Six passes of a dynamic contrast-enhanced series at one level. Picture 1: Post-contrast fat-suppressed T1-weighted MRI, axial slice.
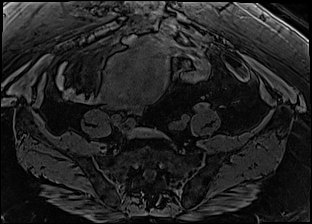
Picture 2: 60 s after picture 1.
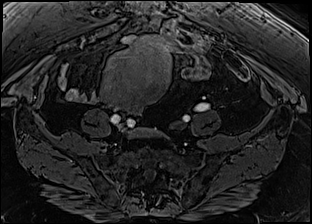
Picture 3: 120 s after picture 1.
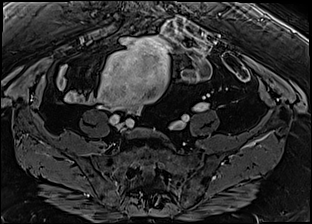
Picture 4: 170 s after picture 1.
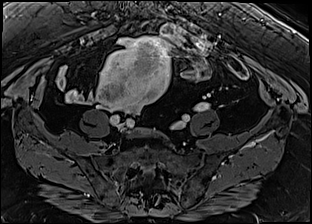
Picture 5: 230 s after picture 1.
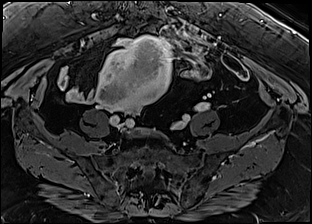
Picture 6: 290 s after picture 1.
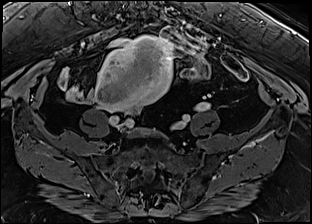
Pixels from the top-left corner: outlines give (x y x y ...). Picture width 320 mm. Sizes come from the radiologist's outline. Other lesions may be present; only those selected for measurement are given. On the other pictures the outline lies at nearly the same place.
[{"finding": "uterus (wall and tumor together)", "details": "98 × 69 mm", "outline": "(145 34 161 38 170 44 172 74 166 92 155 102 112 111 94 102 92 97 97 76 110 52)"}]
Compared with picture 1, the uterus (wall and tumor together) has a signal of 1.3× on picture 2, 2.6× on picture 3, 2.6× on picture 4, 2.5× on picture 5 and 2.5× on picture 6.
Tissue diagnosis of the tumor in the uterus: endometrial carcinoma, endometrioid type.